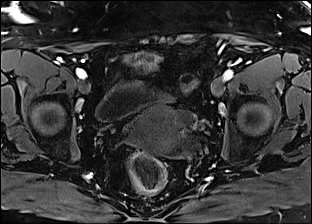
Picture 1: Post-contrast fat-suppressed T1-weighted MRI, axial slice.
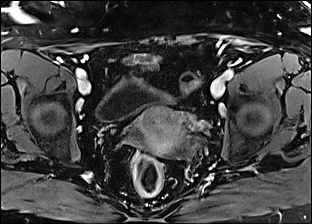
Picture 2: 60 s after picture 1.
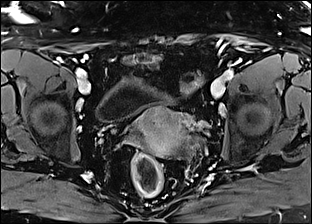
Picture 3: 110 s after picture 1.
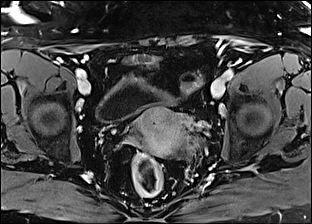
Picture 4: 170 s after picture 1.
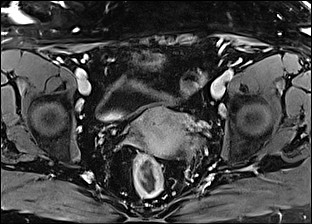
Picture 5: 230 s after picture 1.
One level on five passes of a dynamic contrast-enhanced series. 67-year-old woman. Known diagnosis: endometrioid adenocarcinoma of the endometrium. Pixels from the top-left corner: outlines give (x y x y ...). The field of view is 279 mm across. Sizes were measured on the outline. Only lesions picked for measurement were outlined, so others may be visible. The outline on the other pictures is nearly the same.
The picture shows the tumor-bearing uterus, 47 × 36 mm; outline (159 106 169 109 180 122 181 144 178 151 170 156 155 154 144 140 141 120 143 112).
Compared with picture 1, the tumor-bearing uterus has a signal of 1.8× on picture 2, 2.0× on picture 3, 2.1× on picture 4 and 2.1× on picture 5.